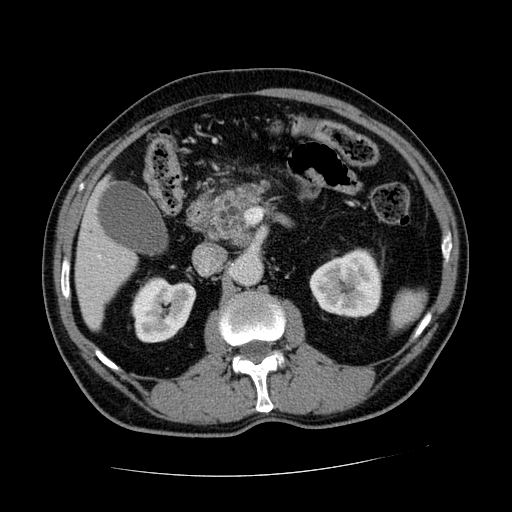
Axial slice of a CT, soft-tissue window (W 360, L 60).
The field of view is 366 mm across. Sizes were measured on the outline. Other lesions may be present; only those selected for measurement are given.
- Outlined region in the pancreas: 3.8 × 3.2 cm, averaging 60 HU